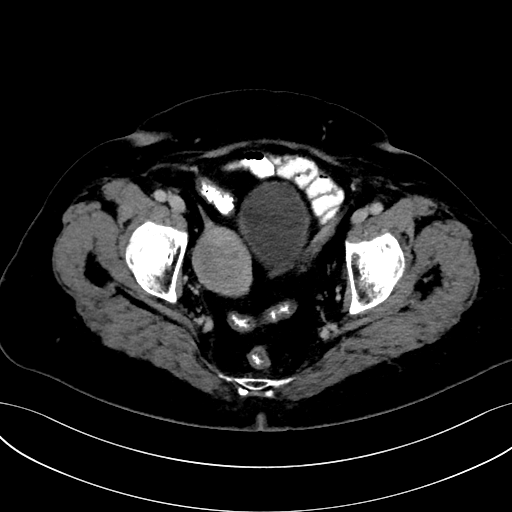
Picture 1: Contrast-enhanced CT (venous phase), axial slice, soft-tissue window (W 300, L 70), mean of 3 thin slices.
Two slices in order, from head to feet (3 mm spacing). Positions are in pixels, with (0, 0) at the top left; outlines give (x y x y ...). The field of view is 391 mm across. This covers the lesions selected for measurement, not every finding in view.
[{"finding": "uterus with the tumor inside it", "details": "6.0 cm in long axis, averaging 70 HU", "outline": "(209 225 229 229 245 245 250 257 252 279 249 290 243 295 229 297 216 293 204 286 197 276 193 250)"}]
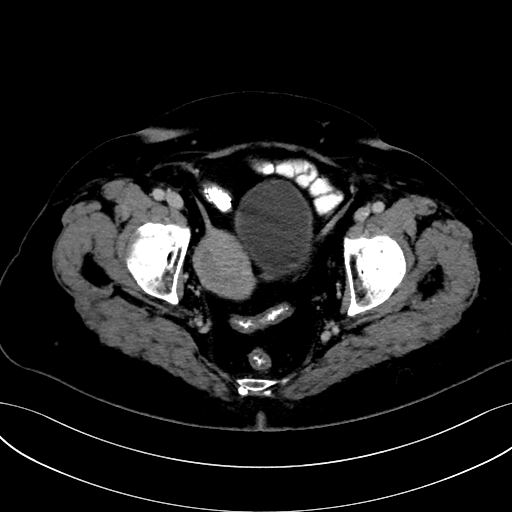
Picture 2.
[{"finding": "uterus with the tumor inside it", "details": "6.1 × 4.1 cm, mean 65 HU", "outline": "(216 228 231 234 243 247 257 282 248 297 229 300 208 289 200 281 193 265 193 255 207 229)"}]
Pathology of the tumor in the uterus: endometrioid adenocarcinoma of the endometrium.